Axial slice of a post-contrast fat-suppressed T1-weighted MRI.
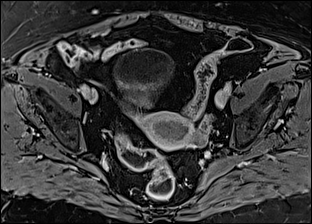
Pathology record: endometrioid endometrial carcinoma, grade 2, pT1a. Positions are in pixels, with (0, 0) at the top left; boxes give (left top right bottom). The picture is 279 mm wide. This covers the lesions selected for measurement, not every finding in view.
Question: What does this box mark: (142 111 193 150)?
Answer: Uterus (wall and tumor together), 47 × 35 mm.